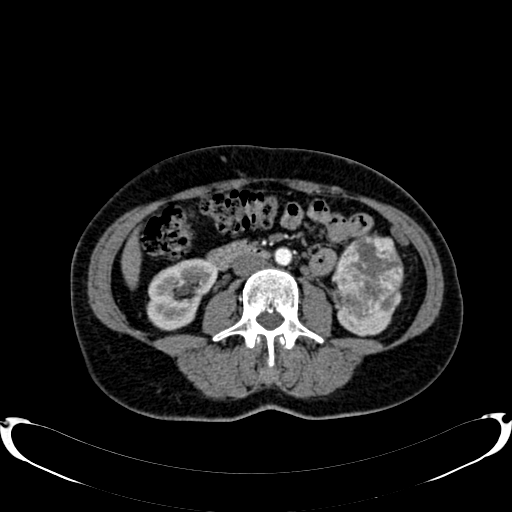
Picture 1: Axial slice of a contrast-enhanced CT, soft-tissue window (W 360, L 60), mean of 3 thin slices. 398 mm wide.
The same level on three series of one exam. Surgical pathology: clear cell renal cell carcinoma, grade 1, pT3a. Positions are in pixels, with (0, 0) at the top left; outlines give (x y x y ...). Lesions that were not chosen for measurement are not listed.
Selected for measurement: A mass in the left kidney is seen (61 mm in long axis, mean 75 HU); outline (379 236 392 244 401 265 401 278 385 299 368 310 357 311 349 306 337 286 338 263 341 254 355 239).
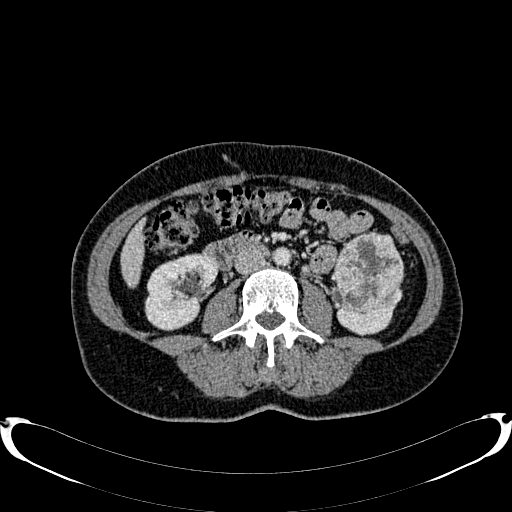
Picture 2: Venous-phase CT, axial slice, soft-tissue window (W 350, L 50). 398 mm wide.
The picture shows a mass in the left kidney, 64 × 52 mm, about 80 HU; outline (370 234 386 236 391 240 402 262 401 279 374 307 353 310 344 303 336 281 338 258 345 245 356 237).
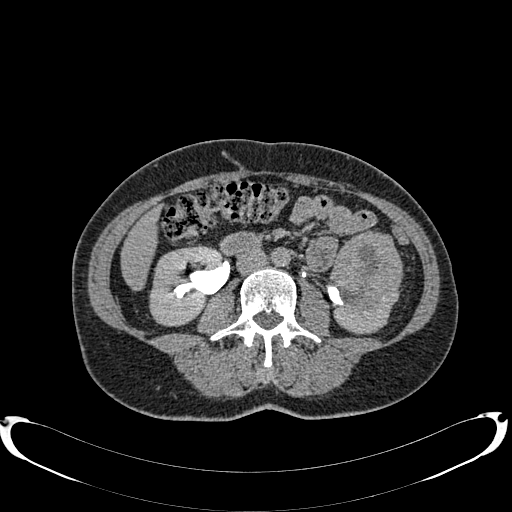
Picture 3: Axial slice of a contrast-enhanced CT (delayed phase), soft-tissue window (W 400, L 40). 401 mm wide.
The picture shows a mass in the left kidney, 62 mm in long axis, about 60 HU; outline (362 233 387 233 391 236 400 257 402 277 400 283 369 305 347 301 332 277 335 256 344 243).
Mean attenuation of the mass in the left kidney: 75 HU on picture 1, 80 HU on picture 2 (venous phase) and 60 HU on picture 3 (delayed phase).